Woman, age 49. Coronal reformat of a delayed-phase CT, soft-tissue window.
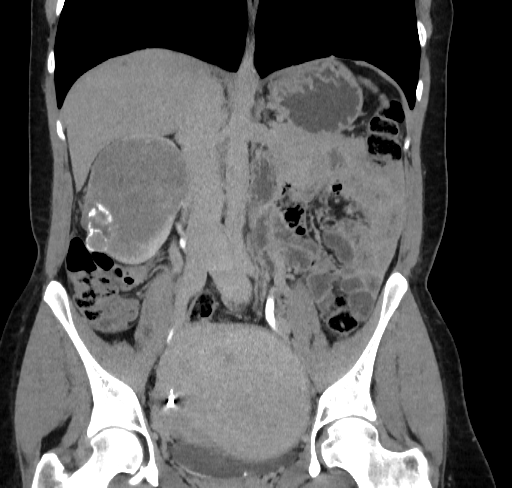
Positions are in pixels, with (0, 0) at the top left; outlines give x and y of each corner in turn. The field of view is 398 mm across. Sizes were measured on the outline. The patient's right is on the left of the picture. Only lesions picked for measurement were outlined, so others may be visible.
| Finding | Details | Position |
|---|---|---|
| Lesion in the right kidney | 3.8 × 2.4 cm | <outline>95 204 104 207 110 215 112 223 116 227 111 236 109 247 104 251 90 251 85 243 87 235 82 221 89 207</outline> |
| Right renal mass | 9.9 × 7.7 cm | <outline>157 136 182 153 188 176 185 200 165 229 142 246 144 252 140 257 129 258 106 252 120 227 100 202 91 198 89 189 93 165 104 148 123 137</outline> |
Pathology of the right renal mass: clear cell renal cell carcinoma.